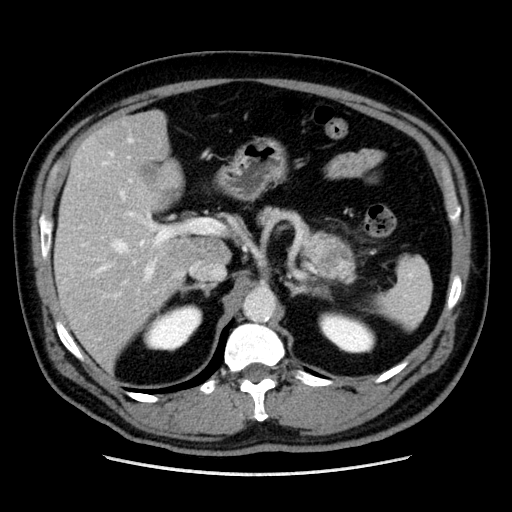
Picture 1: Axial slice of a CT, soft-tissue window.
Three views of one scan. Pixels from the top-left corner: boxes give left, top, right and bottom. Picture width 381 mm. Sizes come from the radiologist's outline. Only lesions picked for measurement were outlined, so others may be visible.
- Mass in the pancreas: 3.8 × 3.0 cm; <box>308 232 354 277</box>
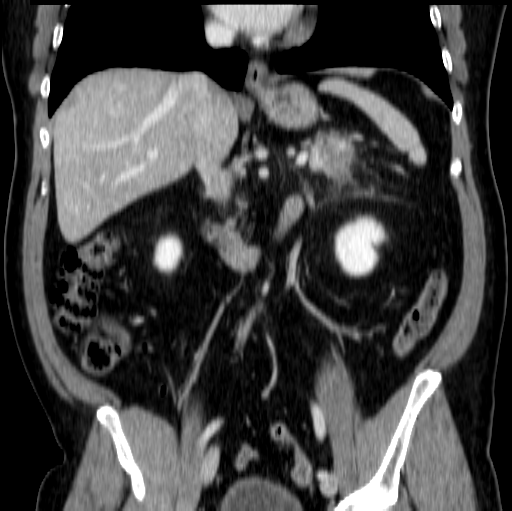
Picture 2: Coronal reformat of a CT, soft-tissue window (W 360, L 60).
- Mass in the pancreas: 3.7 cm in long axis; <box>314 134 354 170</box>
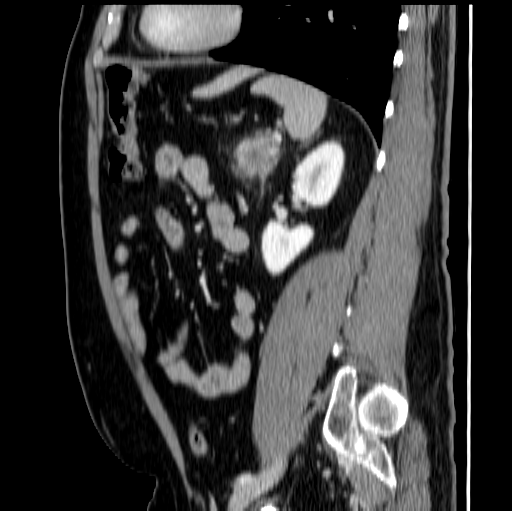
Picture 3: CT, sagittal reformat, soft-tissue window (W 360, L 60).
- Mass in the pancreas: 3.4 × 2.8 cm; <box>235 134 279 170</box>
Over the whole scan the mass in the pancreas measures 4.3 × 3.0 × 2.8 cm (long axis, short axis, height), about 15 mL.